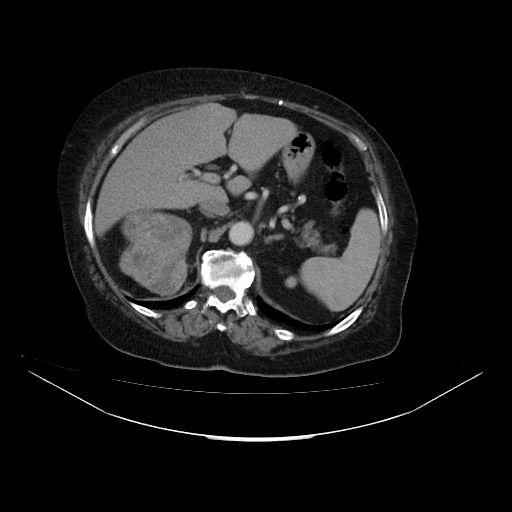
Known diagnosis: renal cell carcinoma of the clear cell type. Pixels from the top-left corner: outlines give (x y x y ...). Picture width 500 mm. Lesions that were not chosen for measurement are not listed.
FINDINGS:
1. Outlined region in the right kidney: 88 × 80 mm, averaging 40 HU; outline (155 211 178 216 189 224 192 236 185 257 186 276 176 293 164 295 150 290 120 268 120 260 131 242 123 233 124 222 129 216).
2. The picture shows the edge of the venous tumor thrombus, 21 mm in long axis; outline (211 200 219 206 219 211 208 211 200 207 200 202).
Contrast-enhanced CT, axial slice, soft-tissue window (W 400, L 50).